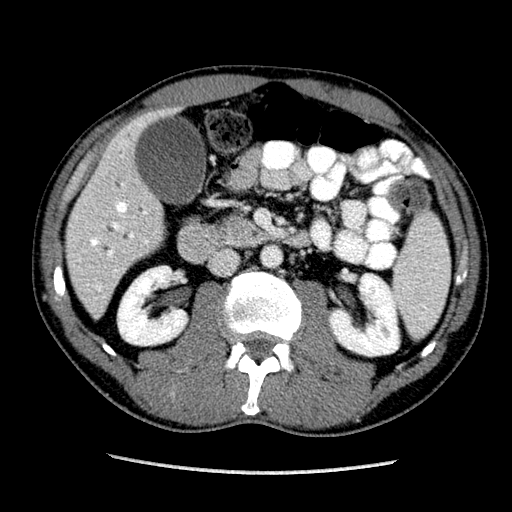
Axial slice of a CT, soft-tissue window (W 300, L 70).
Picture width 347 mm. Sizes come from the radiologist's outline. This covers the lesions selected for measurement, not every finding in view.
- Tumor in the pancreas: 24 mm in long axis